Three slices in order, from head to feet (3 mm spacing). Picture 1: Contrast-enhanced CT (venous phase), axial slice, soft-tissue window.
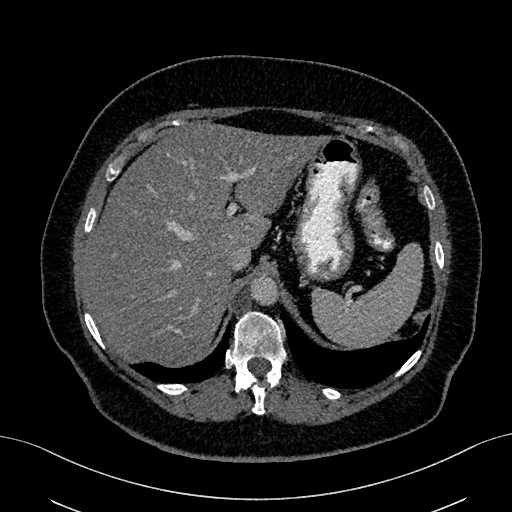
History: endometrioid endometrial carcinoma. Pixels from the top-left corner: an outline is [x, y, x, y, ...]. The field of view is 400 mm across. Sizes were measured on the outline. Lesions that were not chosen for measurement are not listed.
Lymph node: 16 mm in short axis; outline [242, 290, 246, 290, 248, 291, 251, 298, 251, 308, 241, 314, 236, 314, 233, 312, 232, 307, 234, 298, 239, 292].
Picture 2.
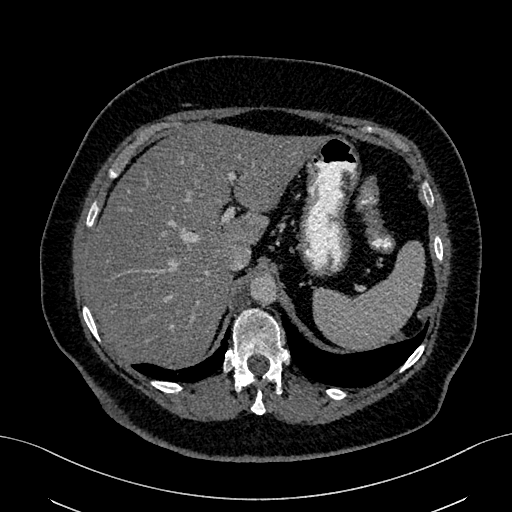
A lymph node is seen (19 × 14 mm); outline [245, 289, 248, 292, 250, 304, 247, 308, 240, 311, 235, 311, 232, 305, 233, 298, 236, 292].
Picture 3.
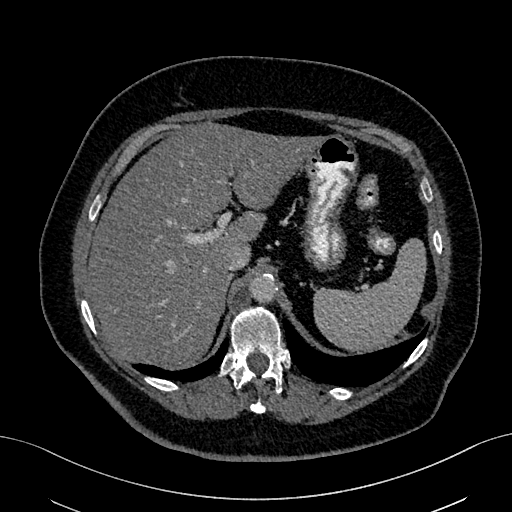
A lymph node is seen (20 × 13 mm); outline [245, 289, 249, 293, 250, 303, 247, 308, 237, 312, 232, 307, 237, 292].